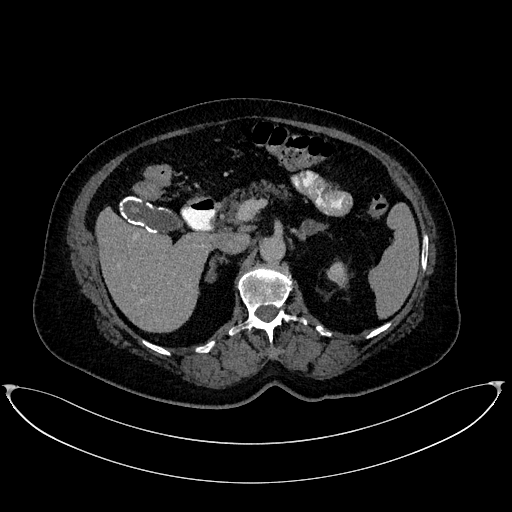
Picture 1: Venous-phase CT, axial slice, soft-tissue window (W 400, L 90).
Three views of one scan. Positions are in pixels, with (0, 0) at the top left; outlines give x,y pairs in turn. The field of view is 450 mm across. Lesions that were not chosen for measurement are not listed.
| Finding | Details | Position |
|---|---|---|
| Lesion in the right adrenal gland | 1.2 cm in long axis, mean 30 HU | outline (212,270,216,272,217,276,214,282,209,283,205,280,205,275,207,271) |
| Lesion in the left adrenal gland | 1.7 × 1.6 cm, averaging 25 HU | outline (308,218,315,220,318,227,317,232,312,235,306,235,301,231,300,228,302,221) |
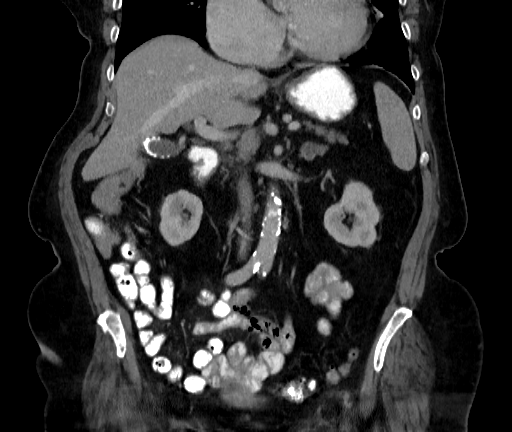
Picture 2: Venous-phase CT, coronal reformat, soft-tissue window (W 400, L 90).
| Finding | Details | Position |
|---|---|---|
| Outer part of the uterus | 4.3 × 2.5 cm | outline (233,378,244,381,245,386,252,390,251,392,256,396,261,396,254,399,260,400,261,402,254,407,236,407,229,405,229,403,222,400,223,396,218,393,223,392,218,388,222,385,219,379) |
| Lesion in the left adrenal gland | 1.7 × 1.5 cm, averaging 25 HU | outline (304,142,315,142,314,144,318,149,313,158,307,158,302,156,299,151) |
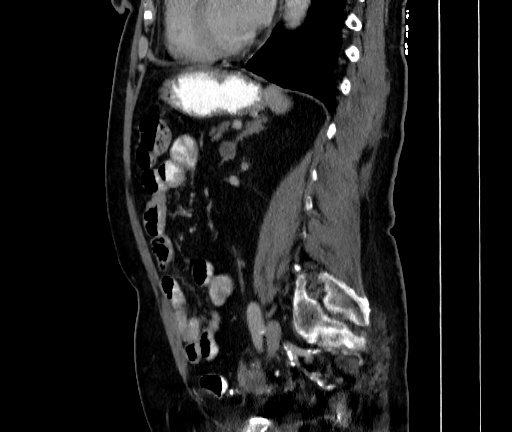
Picture 3: Sagittal reformat of a contrast-enhanced CT (venous phase), soft-tissue window (W 400, L 90).
- Lesion in the left adrenal gland: 1.8 × 1.5 cm, about 20 HU; outline (222,142,232,142,235,145,236,150,233,158,223,158,218,149)
Whole lesion in the left adrenal gland: 1.7 × 1.6 × 1.5 cm (long axis, short axis, height); volume about 2.1 mL.